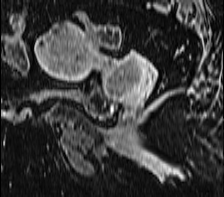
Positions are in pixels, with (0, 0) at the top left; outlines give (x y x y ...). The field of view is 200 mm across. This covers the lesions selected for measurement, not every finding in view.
FINDINGS: Uterus with the tumor inside it: 11.4 × 5.7 cm; outline (69 20 80 25 82 30 97 36 98 41 93 44 98 50 111 60 122 59 127 54 145 56 154 65 158 74 152 90 140 108 140 113 120 115 126 111 125 108 117 101 107 97 102 85 101 72 95 67 79 82 56 80 48 75 37 61 34 52 34 45 39 35 49 30 55 22).
IMPRESSION: Pathology of the tumor in the uterus: endometrial carcinoma, endometrioid type.
Post-contrast fat-suppressed T1-weighted MRI, sagittal reformat.